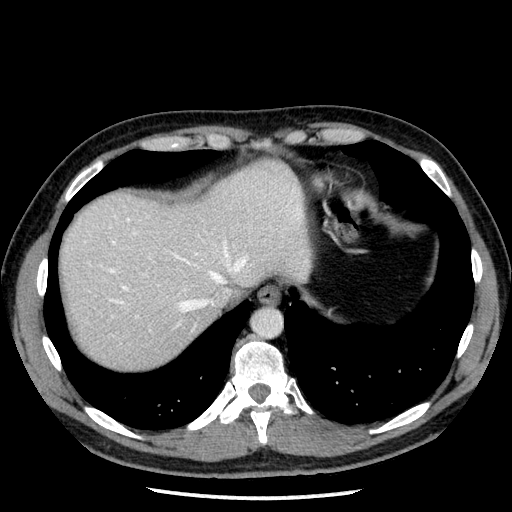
Picture 1: Axial slice of a venous-phase CT, soft-tissue window.
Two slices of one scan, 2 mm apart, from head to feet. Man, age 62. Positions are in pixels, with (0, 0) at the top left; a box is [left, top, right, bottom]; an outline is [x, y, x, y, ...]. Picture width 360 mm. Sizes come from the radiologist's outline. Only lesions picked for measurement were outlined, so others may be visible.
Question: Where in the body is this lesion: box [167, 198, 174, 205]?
Answer: Edge of the lesion in the liver, 6 × 5 mm.
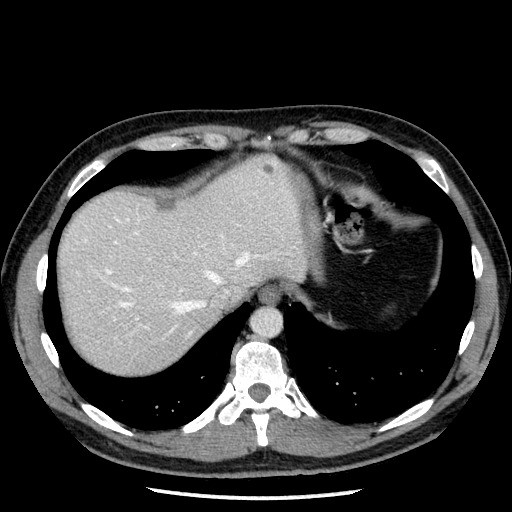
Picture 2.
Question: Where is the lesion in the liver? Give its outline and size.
Answer: Outline [169, 194, 176, 199, 177, 206, 173, 211, 166, 213, 159, 212, 154, 207, 153, 202, 154, 198, 159, 195], 18 × 14 mm.